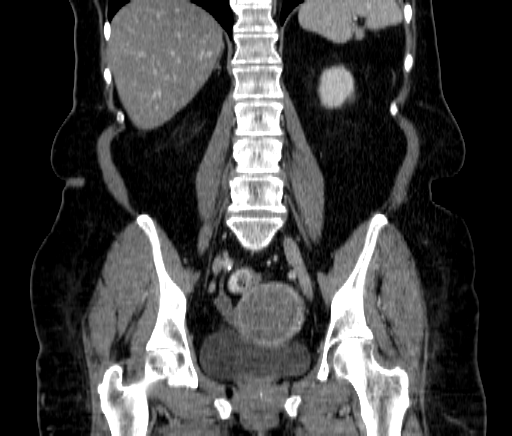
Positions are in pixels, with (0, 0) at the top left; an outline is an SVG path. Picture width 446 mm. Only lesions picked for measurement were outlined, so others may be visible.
- Uterus (wall and tumor together): 6.3 cm in long axis, averaging 70 HU; outline M277 281L288 284L300 299L302 323L299 331L283 343L265 346L240 334L233 326V317L246 290Z
The tumor in the uterus proved to be endometrioid adenocarcinoma of the endometrium.
Contrast-enhanced CT, coronal reformat, soft-tissue window (W 400, L 90).